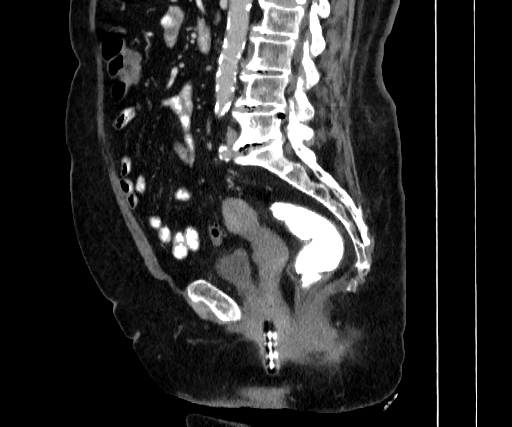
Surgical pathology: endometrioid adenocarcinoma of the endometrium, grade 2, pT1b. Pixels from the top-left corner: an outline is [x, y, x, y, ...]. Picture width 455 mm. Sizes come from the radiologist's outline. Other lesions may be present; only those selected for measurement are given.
The tumor-bearing uterus is seen (85 × 32 mm); outline [229, 199, 243, 199, 255, 211, 258, 223, 273, 231, 286, 245, 288, 259, 278, 281, 261, 281, 253, 256, 255, 250, 249, 240, 232, 232, 225, 222, 222, 205].
Sagittal reformat of a contrast-enhanced CT (venous phase), soft-tissue window (W 360, L 60).